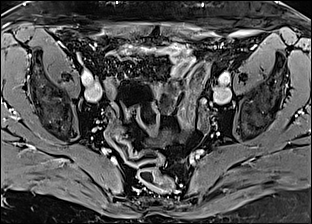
TECHNIQUE: Post-contrast fat-suppressed T1-weighted MRI, axial slice.
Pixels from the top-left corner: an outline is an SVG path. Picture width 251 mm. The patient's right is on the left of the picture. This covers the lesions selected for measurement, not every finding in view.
FINDINGS: Edge of the uterus: 31 × 12 mm; outline M163 129H168L172 132L180 133L182 134L183 137L182 140H172L161 146H149L146 144L147 140H154L160 136L161 131Z.